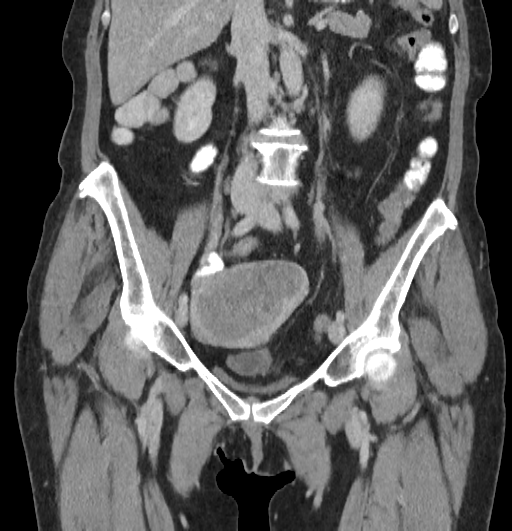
Venous-phase CT, coronal reformat, soft-tissue window (W 400, L 40).
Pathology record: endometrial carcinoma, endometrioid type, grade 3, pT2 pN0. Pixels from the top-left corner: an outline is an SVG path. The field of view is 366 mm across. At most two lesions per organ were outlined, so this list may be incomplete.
Uterus (wall and tumor together): 92 × 59 mm, averaging 60 HU; outline M253 260H287L303 268L307 280L305 295L270 337L261 343L226 347L201 341L192 334L191 290L213 275L235 264Z.